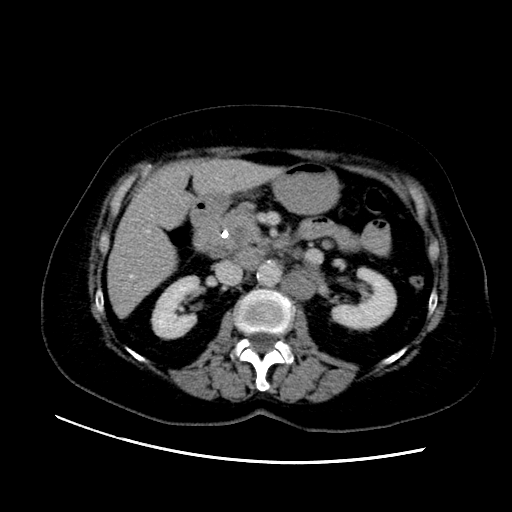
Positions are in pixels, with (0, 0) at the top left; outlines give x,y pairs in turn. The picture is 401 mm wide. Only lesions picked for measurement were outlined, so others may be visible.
The picture shows a lesion in the pancreas, 18 × 17 mm; outline (238,224,247,225,250,229,249,238,246,243,236,244,232,242,230,238,232,228). A para-aortic lymph node (no. 1) is seen (19 mm in short axis); outline (254,247,261,250,263,255,258,268,250,270,237,263,235,258,236,251,241,248). The picture shows a para-aortic lymph node (no. 2), 26 mm in short axis; outline (311,266,315,268,318,273,318,279,312,296,307,299,301,299,295,297,286,289,285,277,295,267).
Contrast-enhanced CT, axial slice, soft-tissue window.